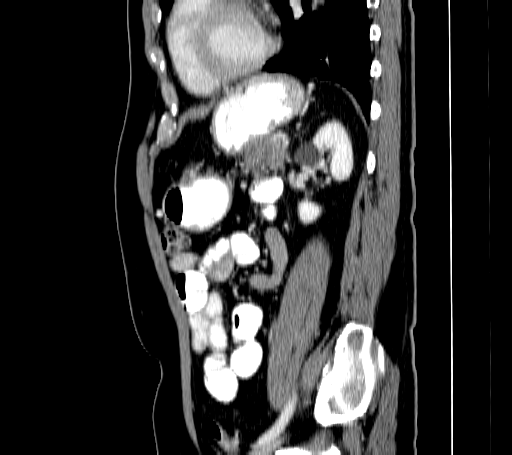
CT, sagittal reformat, soft-tissue window.
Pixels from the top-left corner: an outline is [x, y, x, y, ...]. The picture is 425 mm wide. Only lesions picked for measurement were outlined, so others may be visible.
[{"finding": "tumor in the pancreas", "details": "37 × 31 mm", "outline": "[262, 137, 278, 138, 282, 146, 282, 160, 281, 164, 271, 171, 268, 167, 264, 166, 262, 167, 262, 171, 259, 175, 255, 175, 252, 171, 253, 167, 247, 164, 247, 159, 244, 153, 245, 149, 253, 141]"}]
Pathology of the tumor in the pancreas: ductal adenocarcinoma of the pancreas.